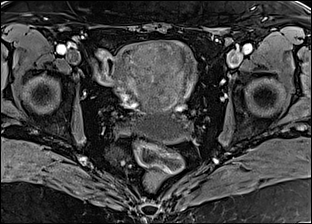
Picture 1: Post-contrast fat-suppressed T1-weighted MRI, axial slice.
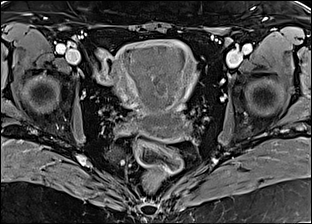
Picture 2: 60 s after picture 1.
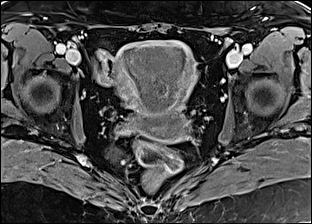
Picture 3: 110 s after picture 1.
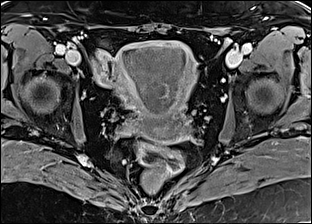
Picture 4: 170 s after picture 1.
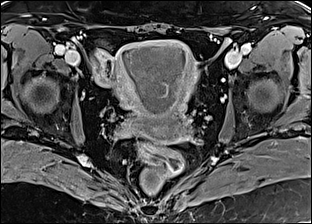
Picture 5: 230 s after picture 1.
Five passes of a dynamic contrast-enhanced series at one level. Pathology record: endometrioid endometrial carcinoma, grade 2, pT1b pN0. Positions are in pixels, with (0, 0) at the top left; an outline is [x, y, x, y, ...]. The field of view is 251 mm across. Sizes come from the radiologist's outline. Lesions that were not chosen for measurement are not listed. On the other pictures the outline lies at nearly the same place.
The picture shows the uterus with the tumor inside it, 8.0 cm in long axis; outline [174, 40, 186, 44, 192, 55, 194, 67, 190, 91, 178, 119, 166, 135, 156, 135, 148, 131, 132, 113, 121, 91, 116, 73, 116, 58, 122, 47, 128, 44].